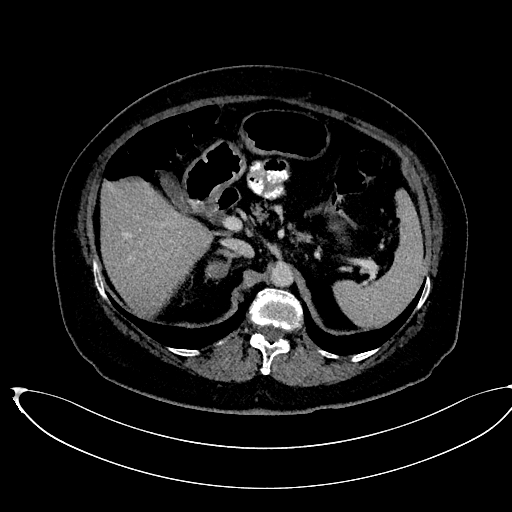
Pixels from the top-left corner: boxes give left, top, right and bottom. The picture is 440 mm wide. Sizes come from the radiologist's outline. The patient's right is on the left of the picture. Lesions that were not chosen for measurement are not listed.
Right adrenal lesion: 21 × 19 mm, mean 40 HU; <box>206 261 226 280</box>.
Axial slice of a venous-phase CT, soft-tissue window (W 300, L 70).